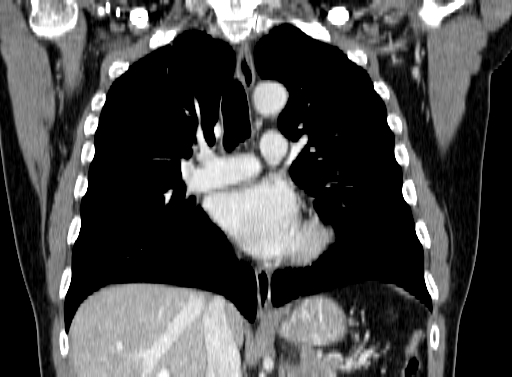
CT, coronal reformat, soft-tissue window (W 350, L 50).
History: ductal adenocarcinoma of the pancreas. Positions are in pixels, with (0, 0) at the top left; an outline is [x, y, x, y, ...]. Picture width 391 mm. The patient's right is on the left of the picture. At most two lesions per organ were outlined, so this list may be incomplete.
The picture shows a part of the pancreatic mass at the edge of the picture, outline [304, 353, 314, 353, 335, 362, 329, 370, 332, 376, 288, 375, 293, 366, 299, 364, 300, 357].